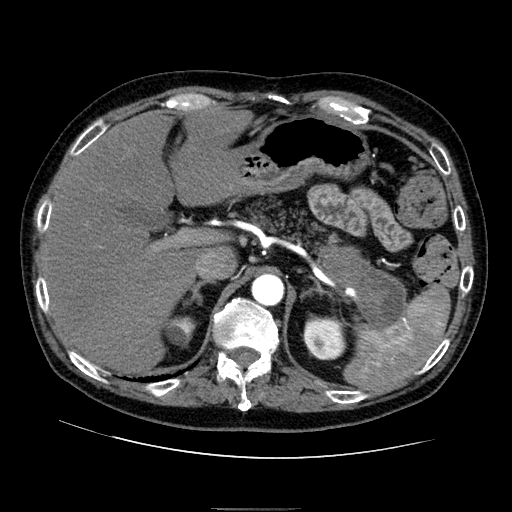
Picture 1: Axial slice of a contrast-enhanced CT (arterial phase), soft-tissue window (W 360, L 60).
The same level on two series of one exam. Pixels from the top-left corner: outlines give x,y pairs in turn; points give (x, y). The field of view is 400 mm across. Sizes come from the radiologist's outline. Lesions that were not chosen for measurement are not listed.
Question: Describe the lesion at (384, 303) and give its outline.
Answer: Mass in the pancreas, 83 mm in long axis, about 40 HU; outline (322,245,355,248,371,266,392,275,404,285,405,303,395,323,385,328,376,328,364,320,354,300,353,288,339,286,322,270,318,252).
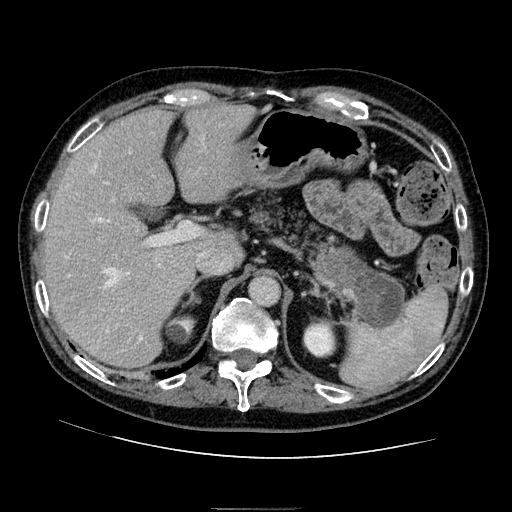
Picture 2: Axial slice of a contrast-enhanced CT (venous phase), soft-tissue window (W 360, L 60).
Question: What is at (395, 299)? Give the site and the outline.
Answer: Mass in the pancreas, 85 mm in long axis, about 40 HU; outline (327,245,346,246,366,266,397,280,403,287,405,302,400,321,381,329,371,328,364,323,359,314,353,290,340,288,330,279,316,278,315,267,318,249).
The mass in the pancreas measures 40 HU on picture 1 (arterial phase) and 40 HU on picture 2 (venous phase).